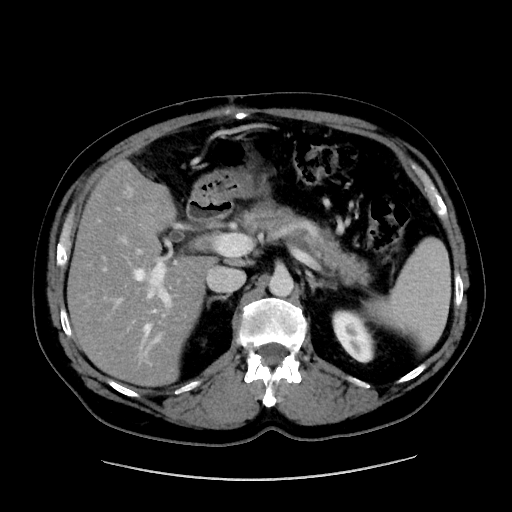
Picture 1: Axial slice of a venous-phase CT, soft-tissue window (W 300, L 70).
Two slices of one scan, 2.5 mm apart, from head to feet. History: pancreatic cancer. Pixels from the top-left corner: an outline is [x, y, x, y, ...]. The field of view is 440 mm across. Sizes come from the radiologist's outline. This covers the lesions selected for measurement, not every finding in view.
Selected for measurement: The picture shows a peripancreatic lymph node, 6 mm in short axis, mean 80 HU; outline [225, 258, 238, 260, 252, 259, 255, 262, 253, 265, 246, 266, 228, 265, 222, 262].
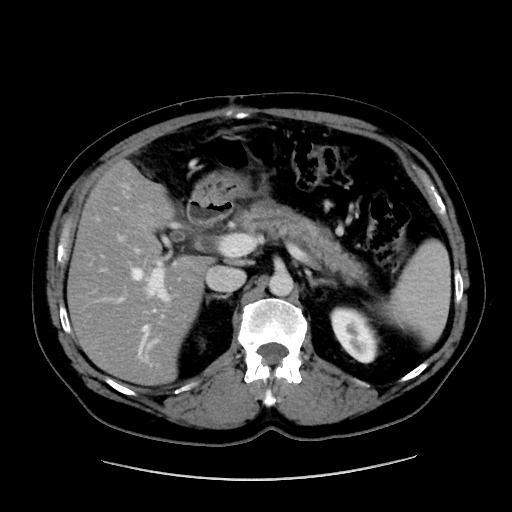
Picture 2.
Peripancreatic lymph node: 27 × 7 mm, about 85 HU; outline [225, 258, 251, 259, 254, 260, 254, 263, 250, 265, 231, 265, 224, 264, 223, 261].